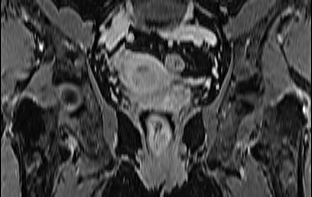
Post-contrast fat-suppressed T1-weighted MRI, coronal reformat.
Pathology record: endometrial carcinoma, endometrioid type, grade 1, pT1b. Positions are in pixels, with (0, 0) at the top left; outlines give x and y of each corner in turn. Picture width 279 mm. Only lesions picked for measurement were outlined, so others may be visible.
The picture shows the tumor-bearing uterus, 6.1 × 4.3 cm; <outline>126 49 143 51 157 58 164 68 174 74 170 86 162 92 161 97 165 100 162 106 135 102 126 93 126 87 118 75 119 65 122 63 122 59</outline>.